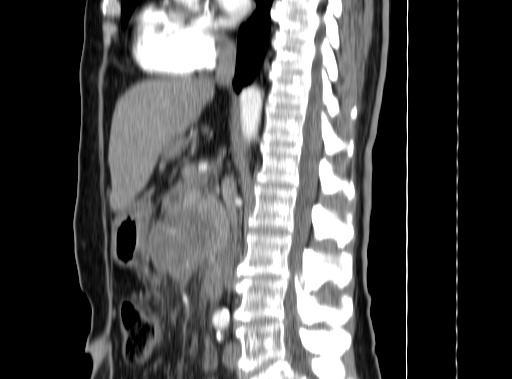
TECHNIQUE: Sagittal reformat of a contrast-enhanced CT, soft-tissue window (W 350, L 50).
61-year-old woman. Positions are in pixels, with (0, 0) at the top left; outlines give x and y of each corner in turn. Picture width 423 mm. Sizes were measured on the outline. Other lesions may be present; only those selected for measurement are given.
FINDINGS:
1. The picture shows a tumor in the head of the pancreas, 77 mm in long axis, about 50 HU; <outline>163 201 183 201 181 204 173 206 223 205 223 213 227 219 231 237 226 242 226 254 211 264 186 272 170 274 158 272 150 245 153 238 151 229 162 219 163 206 168 205 162 204</outline>.
2. The picture shows a mesenteric lymph node, 18 mm in short axis, about 55 HU; <outline>197 163 196 167 199 172 206 175 209 178 207 180 206 184 200 185 183 184 181 172 184 164</outline>.
IMPRESSION: The tumor in the head of the pancreas proved to be pancreatic ductal adenocarcinoma.